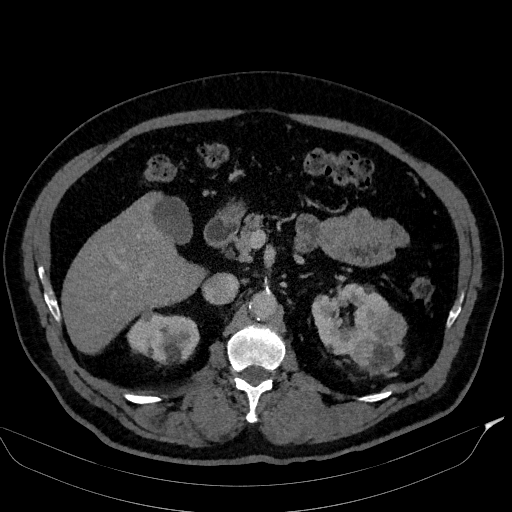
Picture 1: Contrast-enhanced CT (venous phase), axial slice, soft-tissue window (W 400, L 90).
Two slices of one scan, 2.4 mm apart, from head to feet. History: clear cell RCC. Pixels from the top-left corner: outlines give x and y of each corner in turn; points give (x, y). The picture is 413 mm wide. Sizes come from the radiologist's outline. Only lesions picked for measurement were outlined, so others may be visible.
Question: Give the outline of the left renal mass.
Answer: <outline>370 293 383 297 392 310 404 318 406 326 402 342 403 358 392 368 373 374 357 365 350 353 351 334 357 306 360 299</outline>, 66 × 45 mm.
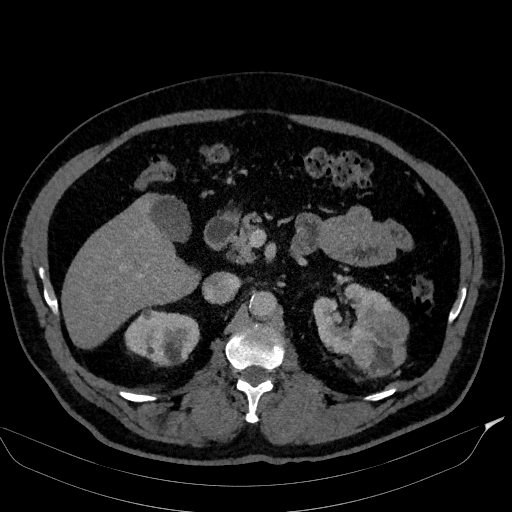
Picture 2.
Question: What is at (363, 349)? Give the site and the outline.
Answer: Left renal mass, 70 × 47 mm; <outline>373 290 381 293 405 315 409 328 404 343 405 361 389 373 378 376 367 375 349 352 357 301 362 293</outline>.